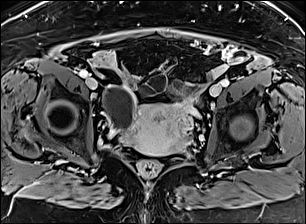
Axial slice of a post-contrast fat-suppressed T1-weighted MRI.
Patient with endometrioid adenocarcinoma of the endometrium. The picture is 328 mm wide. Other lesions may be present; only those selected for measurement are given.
Measured lesions:
- Right ovarian lesion: 57 × 38 mm
- Tumor in the uterus: 49 × 38 mm
- Outer part of the left ovarian lesion (part 1 of 2): 48 × 24 mm
- Outer part of the left ovarian lesion (part 2 of 2): 10 mm in long axis